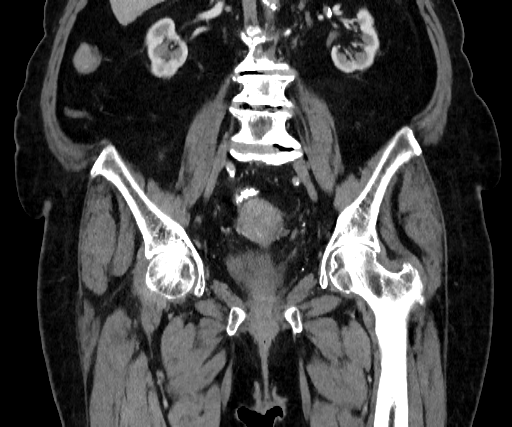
Coronal reformat of a venous-phase CT, soft-tissue window (W 360, L 60).
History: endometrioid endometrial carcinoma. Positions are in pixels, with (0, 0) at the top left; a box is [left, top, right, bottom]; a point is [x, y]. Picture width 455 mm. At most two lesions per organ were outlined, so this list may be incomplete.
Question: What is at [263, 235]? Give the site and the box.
Answer: Uterus (wall and tumor together), 44 × 41 mm, averaging 65 HU; box [237, 197, 283, 245].